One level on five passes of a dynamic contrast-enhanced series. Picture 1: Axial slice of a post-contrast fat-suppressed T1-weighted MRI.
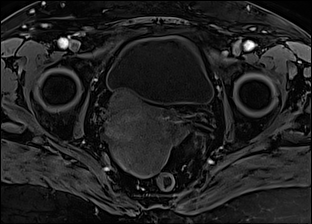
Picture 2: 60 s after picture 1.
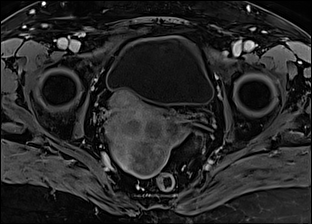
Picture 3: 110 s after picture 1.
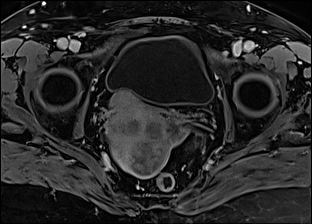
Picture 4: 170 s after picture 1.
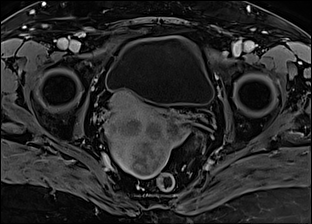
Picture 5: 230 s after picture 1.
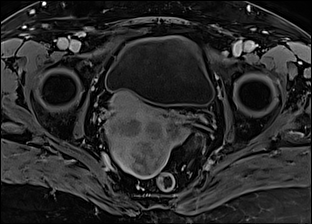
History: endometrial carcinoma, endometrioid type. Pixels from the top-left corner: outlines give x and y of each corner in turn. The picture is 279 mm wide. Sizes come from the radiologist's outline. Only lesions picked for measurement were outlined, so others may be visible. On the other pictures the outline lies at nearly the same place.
- Tumor-bearing uterus: 82 × 72 mm; <outline>127 92 145 104 176 112 183 120 187 134 171 150 164 167 151 177 141 178 125 171 110 152 105 128 109 101 114 94</outline>
Signal of the tumor-bearing uterus, relative to picture 1: 1.5× on picture 2, 1.7× on picture 3, 1.7× on picture 4 and 1.7× on picture 5.